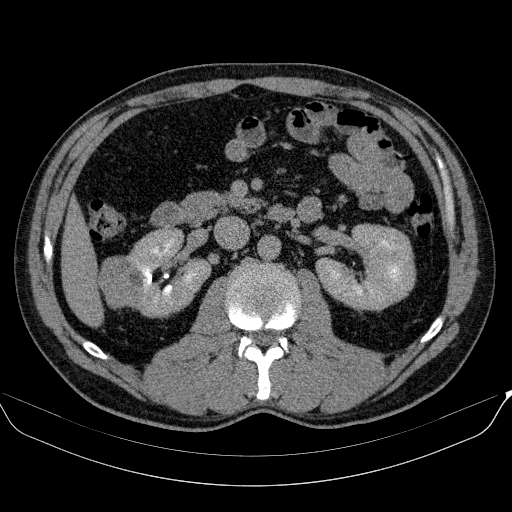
TECHNIQUE: Contrast-enhanced CT, axial slice, soft-tissue window.
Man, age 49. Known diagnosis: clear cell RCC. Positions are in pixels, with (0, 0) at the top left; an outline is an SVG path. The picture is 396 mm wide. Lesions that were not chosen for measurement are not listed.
FINDINGS: A mass in the right kidney is seen (43 × 36 mm); outline M120 255L143 274V289L133 299L112 309L108 306L105 294L99 287L98 273L105 258Z.